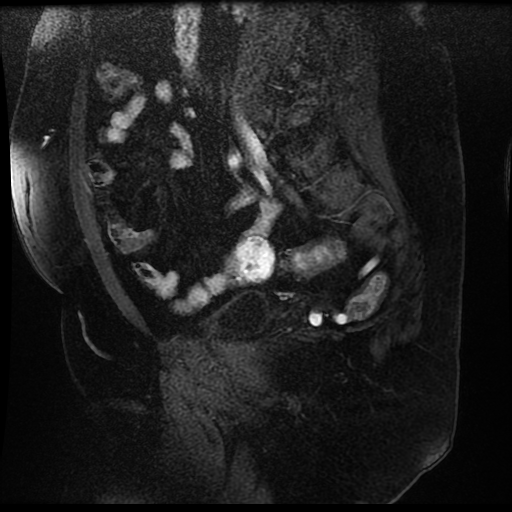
Picture 1: Sagittal slice of a post-contrast fat-suppressed T1-weighted MRI.
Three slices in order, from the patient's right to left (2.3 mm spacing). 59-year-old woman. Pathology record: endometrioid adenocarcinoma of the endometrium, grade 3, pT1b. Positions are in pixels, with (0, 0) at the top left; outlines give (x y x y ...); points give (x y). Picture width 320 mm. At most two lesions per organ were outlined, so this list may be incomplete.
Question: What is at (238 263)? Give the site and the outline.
Answer: Tumor-bearing uterus, 3.2 × 3.0 cm; outline (259 235 266 238 271 242 275 251 276 260 274 269 267 281 256 284 240 281 234 278 229 270 227 260 234 244 244 236).
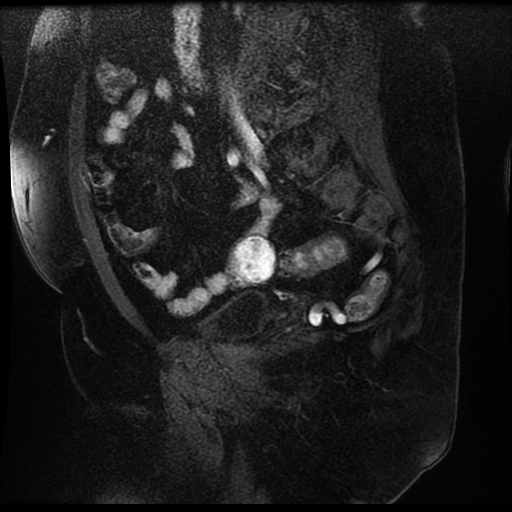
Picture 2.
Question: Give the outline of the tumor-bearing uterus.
Answer: Outline (258 235 274 245 276 262 272 274 267 281 258 284 243 284 236 281 227 269 226 257 232 243 240 237), 3.3 × 3.3 cm.
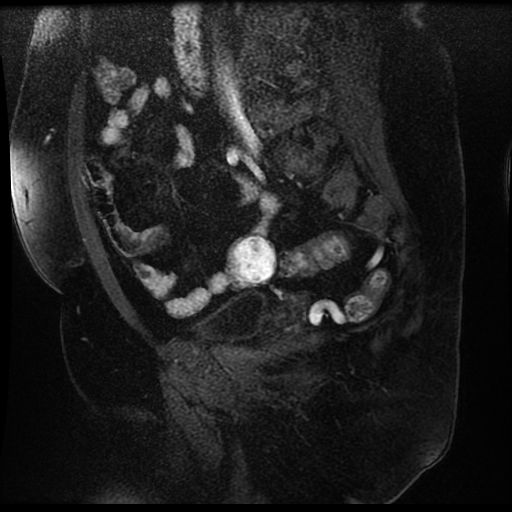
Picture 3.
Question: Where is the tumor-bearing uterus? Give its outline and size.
Answer: Outline (244 236 258 236 272 244 276 254 276 265 268 281 243 286 236 283 228 275 226 270 226 254 229 246 235 239), 3.4 cm in long axis.